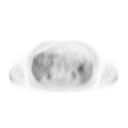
Axial slice of a PET, inverted gray scale from SUV 0 to 5.
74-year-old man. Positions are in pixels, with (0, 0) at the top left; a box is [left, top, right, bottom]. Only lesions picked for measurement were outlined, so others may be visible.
Selected for measurement:
- Region outlined for the pancreatic tail mass: mean SUV about 2.4; box [77, 64, 84, 73]